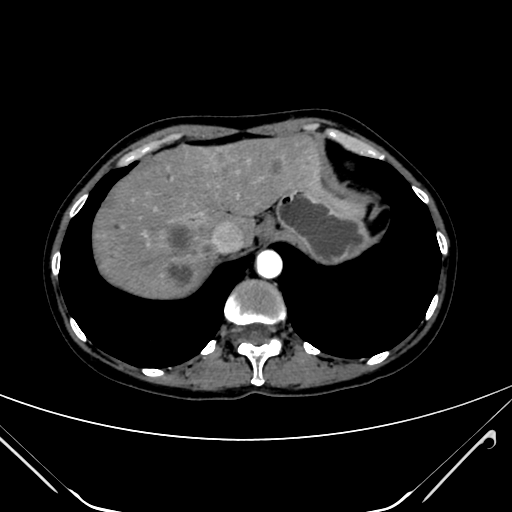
Axial slice of a contrast-enhanced CT, soft-tissue window (W 300, L 70).
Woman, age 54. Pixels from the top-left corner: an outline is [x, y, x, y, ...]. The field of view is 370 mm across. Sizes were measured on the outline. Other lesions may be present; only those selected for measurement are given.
- Hepatic lesion: 25 × 22 mm; outline [175, 259, 183, 259, 189, 261, 193, 266, 195, 273, 194, 279, 191, 284, 185, 288, 174, 288, 169, 287, 164, 281, 162, 272, 164, 265, 168, 261]
- Hepatic mass: 28 × 27 mm; outline [178, 220, 188, 220, 193, 222, 197, 227, 200, 237, 200, 244, 198, 250, 194, 254, 189, 256, 181, 257, 174, 255, 168, 251, 164, 241, 164, 234, 165, 229, 170, 223]